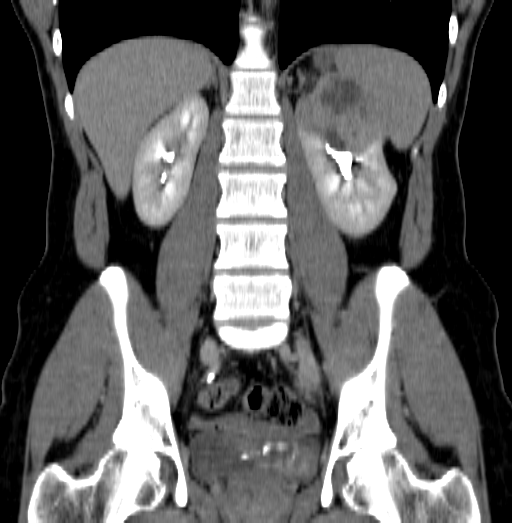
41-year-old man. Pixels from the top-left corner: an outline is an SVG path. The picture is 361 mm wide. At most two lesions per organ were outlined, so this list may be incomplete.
FINDINGS: Left renal mass: 68 × 55 mm; outline M327 72H344L354 77L379 98L385 111V138L361 156L321 147L296 121L297 99L301 94L311 92L319 78Z.
Coronal reformat of a contrast-enhanced CT (delayed phase), soft-tissue window.